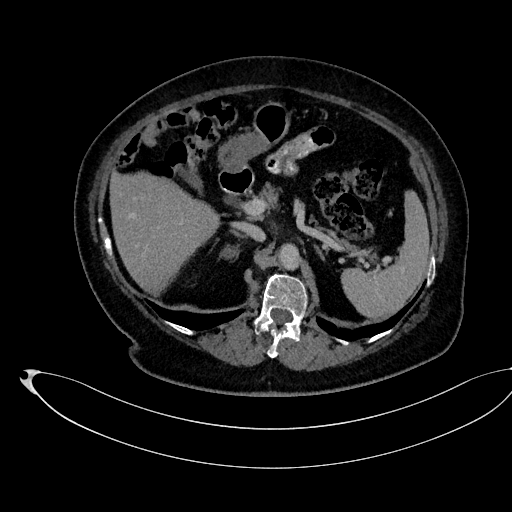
Contrast-enhanced CT (venous phase), axial slice, soft-tissue window.
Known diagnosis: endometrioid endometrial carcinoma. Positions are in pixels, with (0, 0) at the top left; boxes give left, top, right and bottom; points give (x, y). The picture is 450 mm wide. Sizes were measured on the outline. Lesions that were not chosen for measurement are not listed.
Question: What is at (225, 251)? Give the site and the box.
Answer: Right adrenal lesion, 18 mm in long axis; <box>219 244 238 260</box>.